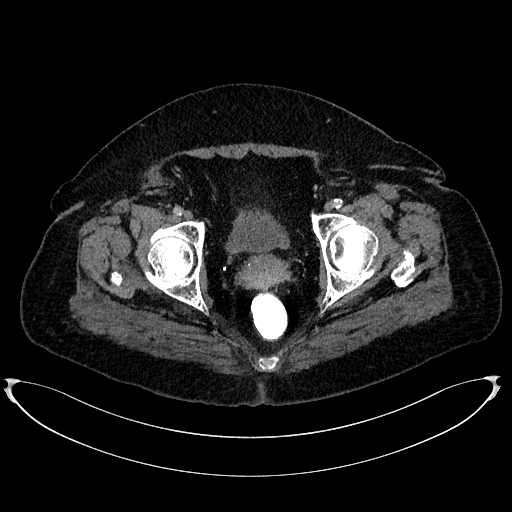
Picture 1: Venous-phase CT, axial slice, soft-tissue window (W 360, L 60).
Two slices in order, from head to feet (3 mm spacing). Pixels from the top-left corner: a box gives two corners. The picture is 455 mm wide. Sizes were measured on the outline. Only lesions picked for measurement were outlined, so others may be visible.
FINDINGS: The tumor-bearing uterus is seen (45 × 32 mm, mean 60 HU); box x1=238 y1=255 x2=287 y2=289.
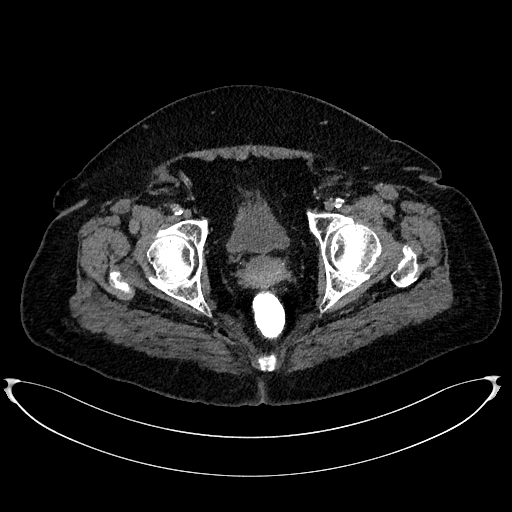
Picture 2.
FINDINGS: Tumor-bearing uterus: 44 × 29 mm, averaging 55 HU; box x1=238 y1=255 x2=286 y2=287.
IMPRESSION: The tumor in the uterus proved to be endometrioid adenocarcinoma of the endometrium.